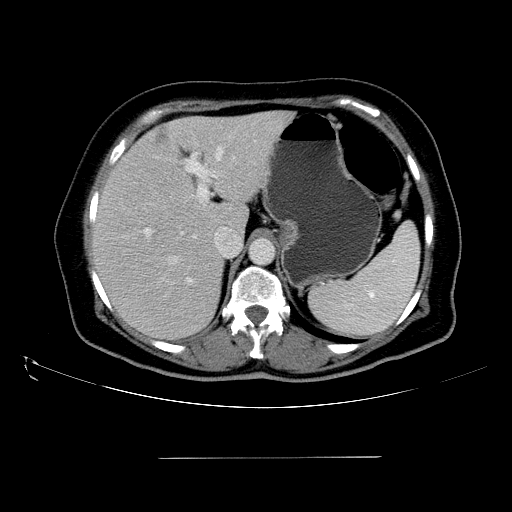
Contrast-enhanced CT, axial slice, soft-tissue window (W 300, L 70), mean of 3 thin slices.
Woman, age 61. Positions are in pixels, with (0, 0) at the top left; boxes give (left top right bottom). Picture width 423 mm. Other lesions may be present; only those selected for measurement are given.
- Hepatic lesion: 17 × 12 mm; box (155 125 169 145)